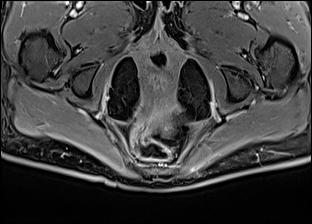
Oblique axial slice of a post-contrast fat-suppressed T1-weighted MRI.
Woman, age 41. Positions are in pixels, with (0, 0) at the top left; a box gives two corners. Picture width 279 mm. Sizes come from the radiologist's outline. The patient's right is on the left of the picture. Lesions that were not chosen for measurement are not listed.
- Edge of the uterus: 1.4 × 1.3 cm; box x1=162 y1=124 x2=175 y2=138